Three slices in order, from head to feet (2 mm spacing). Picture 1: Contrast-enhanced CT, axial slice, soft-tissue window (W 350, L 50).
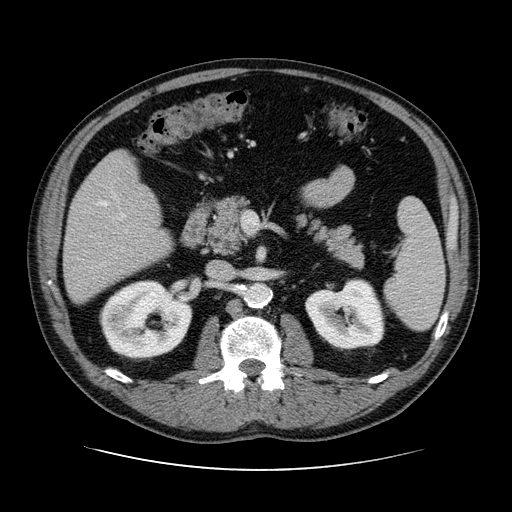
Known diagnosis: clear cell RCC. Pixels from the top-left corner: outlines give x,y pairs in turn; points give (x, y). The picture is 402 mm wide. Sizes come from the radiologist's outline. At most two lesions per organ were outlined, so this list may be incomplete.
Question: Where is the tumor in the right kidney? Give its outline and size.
Answer: Outline (116,306,121,306,124,307,127,312,127,320,124,326,114,330,110,329,107,323,107,314,110,308), 2.0 × 1.7 cm, averaging 100 HU.
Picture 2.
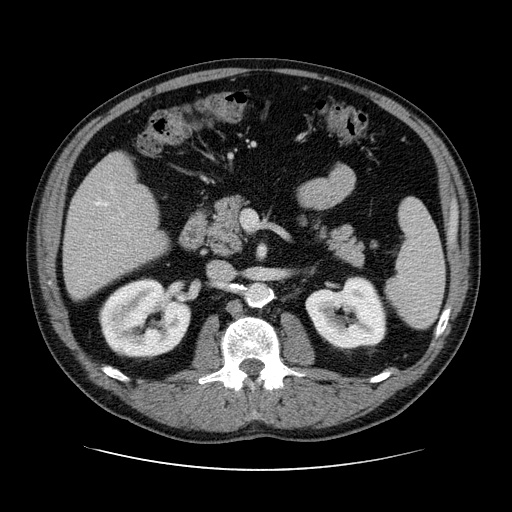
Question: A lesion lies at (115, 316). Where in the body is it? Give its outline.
Answer: Edge of the tumor in the right kidney, 1.6 × 1.3 cm; outline (119,307,124,310,125,318,123,323,115,326,111,324,109,315,112,309).
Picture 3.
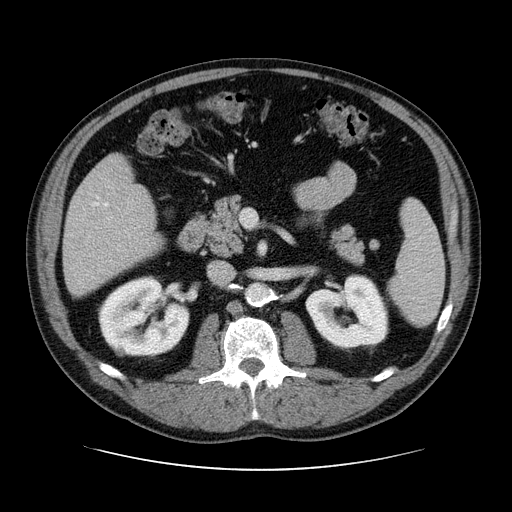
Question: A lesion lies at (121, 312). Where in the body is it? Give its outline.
Answer: Outer part of the tumor in the right kidney, 1.2 × 0.9 cm; outline (119,308,123,310,124,315,122,321,116,322,112,318,112,314,114,310).